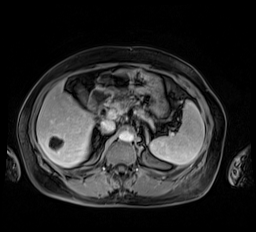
Axial slice of a post-contrast fat-suppressed T1-weighted MRI.
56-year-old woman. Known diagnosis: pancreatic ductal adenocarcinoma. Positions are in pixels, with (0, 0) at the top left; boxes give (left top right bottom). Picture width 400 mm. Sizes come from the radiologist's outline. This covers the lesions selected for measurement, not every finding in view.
The picture shows a hepatic lesion, 25 × 24 mm; box (48 136 63 150).